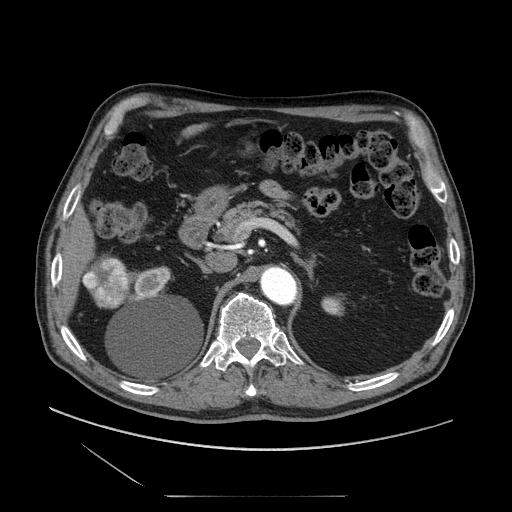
TECHNIQUE: Arterial-phase CT, axial slice, soft-tissue window (W 400, L 50).
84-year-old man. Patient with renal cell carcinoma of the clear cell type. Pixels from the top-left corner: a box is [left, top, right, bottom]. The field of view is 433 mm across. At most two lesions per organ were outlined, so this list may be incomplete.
FINDINGS: Tumor in the right kidney: 46 mm in long axis, mean 90 HU; box [82, 255, 130, 308].